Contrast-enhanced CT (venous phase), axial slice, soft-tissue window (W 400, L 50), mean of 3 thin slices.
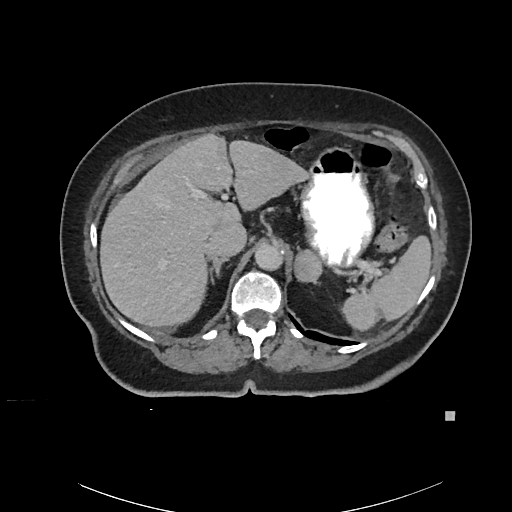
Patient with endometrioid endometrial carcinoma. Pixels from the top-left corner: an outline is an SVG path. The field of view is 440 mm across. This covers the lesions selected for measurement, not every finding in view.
[{"finding": "mass in the left adrenal gland", "details": "3.0 cm in long axis, averaging 80 HU", "outline": "M303 249H309L311 250L317 256L321 264V272L318 278L314 281L309 282L299 281L296 279L294 274L293 265L295 257L297 253Z"}]